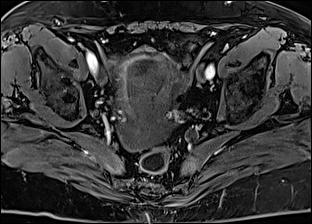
Picture 1: Axial slice of a post-contrast fat-suppressed T1-weighted MRI.
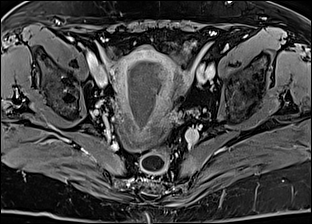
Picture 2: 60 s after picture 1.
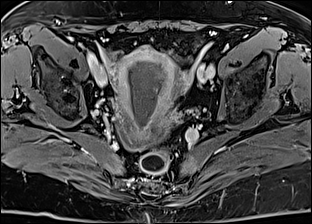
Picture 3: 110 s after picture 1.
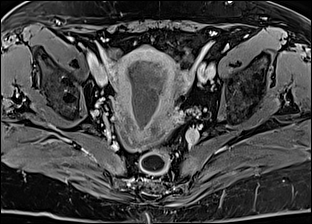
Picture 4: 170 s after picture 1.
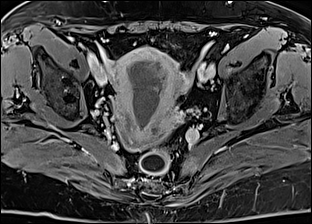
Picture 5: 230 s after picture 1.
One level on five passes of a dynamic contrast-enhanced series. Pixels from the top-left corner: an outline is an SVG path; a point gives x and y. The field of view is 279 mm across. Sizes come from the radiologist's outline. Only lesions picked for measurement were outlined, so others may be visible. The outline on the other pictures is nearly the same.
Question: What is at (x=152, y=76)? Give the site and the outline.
Answer: Uterus with the tumor inside it, 83 × 55 mm; outline M147 47L159 50L176 61L177 78L170 100L156 120L151 133L147 138L138 139L131 134L132 120L122 105L117 64L122 55L130 51Z.
Signal of the uterus with the tumor inside it, relative to picture 1: 1.5× on picture 2, 1.5× on picture 3, 1.5× on picture 4 and 1.5× on picture 5.
Pathology of the tumor in the uterus: endometrioid adenocarcinoma of the endometrium.